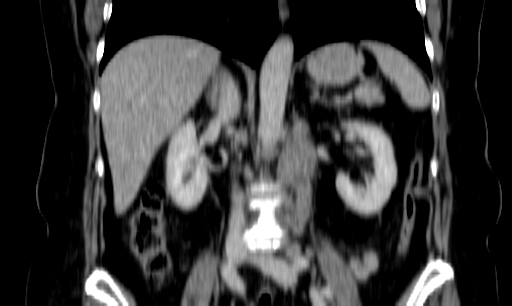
Contrast-enhanced CT, coronal reformat, soft-tissue window (W 300, L 70).
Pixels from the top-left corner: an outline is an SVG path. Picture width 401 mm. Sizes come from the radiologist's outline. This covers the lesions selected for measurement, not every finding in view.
[{"finding": "para-aortic lymph node", "details": "2.5 cm in short axis, mean 65 HU", "outline": "M303 138L310 139L316 158V167L313 174L311 175L297 174L285 158L290 145Z"}]